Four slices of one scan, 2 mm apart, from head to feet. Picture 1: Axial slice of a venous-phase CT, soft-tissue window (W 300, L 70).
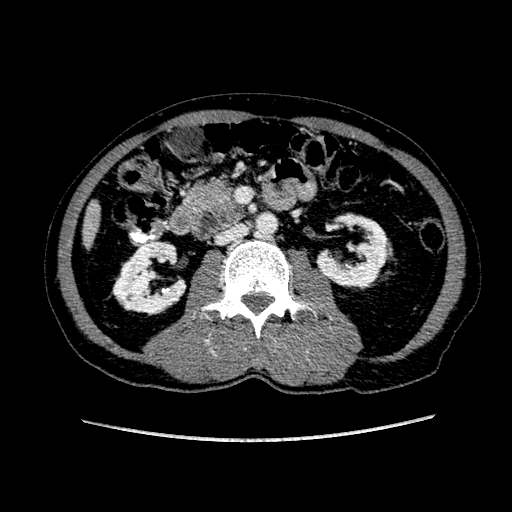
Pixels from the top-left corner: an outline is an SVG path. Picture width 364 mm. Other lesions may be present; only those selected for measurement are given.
Selected for measurement: A pancreatic mass is seen (23 mm in long axis, about 70 HU); outline M224 200H230L236 204L243 215L237 222L227 226H222L212 209L214 205Z.
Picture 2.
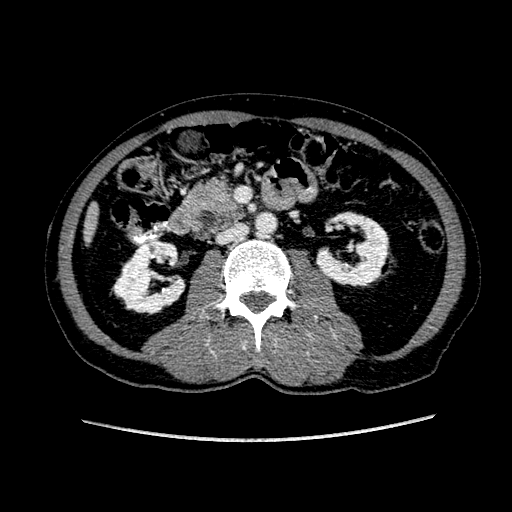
The picture shows the edge of the pancreatic mass, 18 × 14 mm; outline M224 208H229L236 212L238 218L237 221L230 225L222 227L219 225L214 216L216 212Z.
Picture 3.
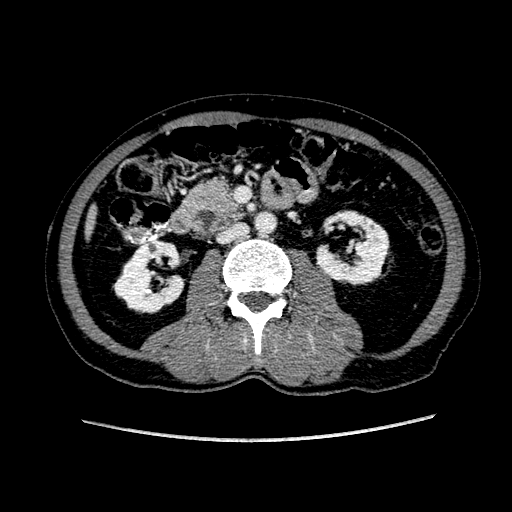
The edge of the pancreatic mass is seen (14 × 8 mm); outline M222 216H233L234 218L233 223L227 226H216L217 219Z.
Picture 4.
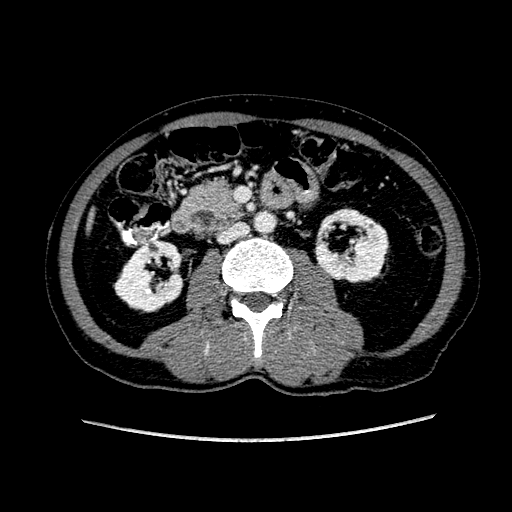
Edge of the pancreatic mass: 16 × 8 mm; outline M234 216L236 218L232 224L224 228H218L215 226L216 220L221 217Z.